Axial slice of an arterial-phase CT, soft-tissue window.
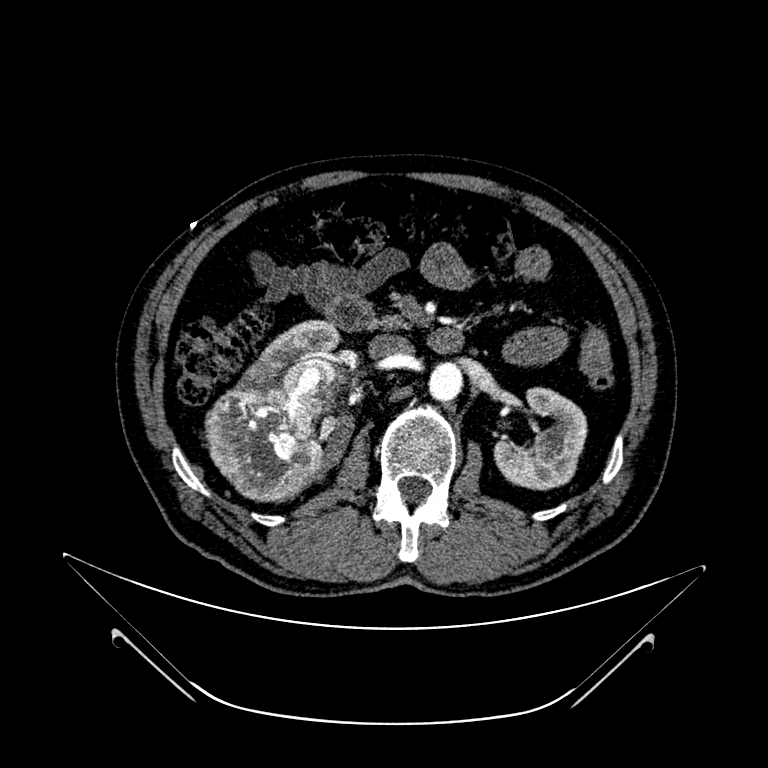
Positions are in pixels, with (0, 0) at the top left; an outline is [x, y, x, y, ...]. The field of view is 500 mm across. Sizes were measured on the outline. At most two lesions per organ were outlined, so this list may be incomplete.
The picture shows the outlined region in the right kidney, 106 × 92 mm; outline [275, 342, 298, 344, 328, 360, 335, 368, 336, 389, 331, 409, 337, 414, 353, 416, 353, 430, 337, 464, 296, 496, 282, 501, 248, 498, 231, 486, 215, 464, 204, 434, 205, 420, 211, 407, 270, 344]. A mass in the left kidney is seen (29 mm in long axis); outline [549, 427, 561, 427, 565, 431, 567, 437, 568, 443, 566, 452, 560, 460, 548, 466, 542, 466, 538, 465, 536, 459, 536, 442, 537, 437, 543, 430].